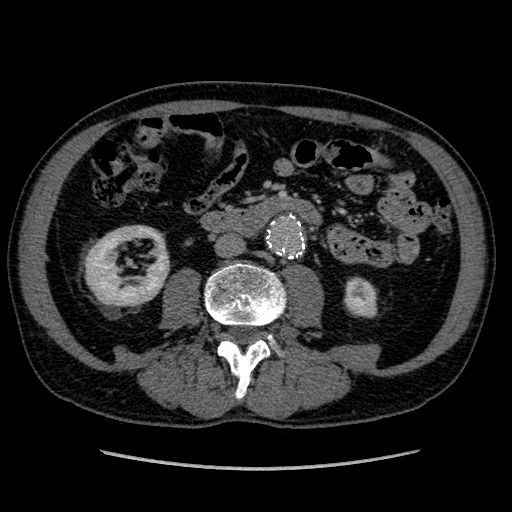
Picture 1: CT, axial slice, soft-tissue window (W 450, L 110).
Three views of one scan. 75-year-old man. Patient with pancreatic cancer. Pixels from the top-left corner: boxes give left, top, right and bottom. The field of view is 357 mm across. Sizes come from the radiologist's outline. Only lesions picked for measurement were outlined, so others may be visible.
A right renal lesion is seen (12 × 10 mm); <box>105 307 121 320</box>.
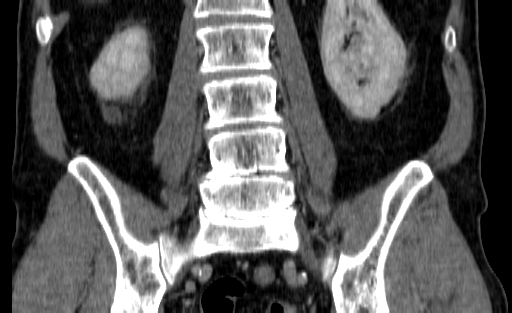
Picture 2: CT, coronal reformat, soft-tissue window.
Right renal lesion: 14 × 13 mm; <box>104 106 121 122</box>.
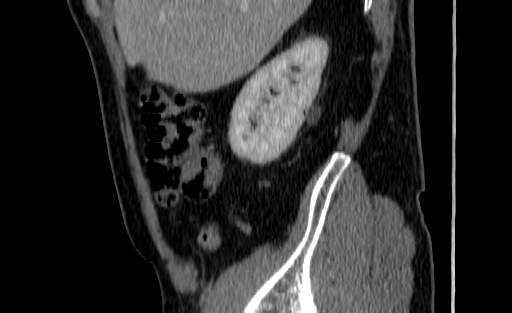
Picture 3: Sagittal reformat of a CT, soft-tissue window.
A right renal lesion is seen (16 × 9 mm); <box>307 106 321 125</box>.
Whole right renal lesion: 12 × 10 mm across and 14 mm from top to bottom; volume about 0.9 mL.